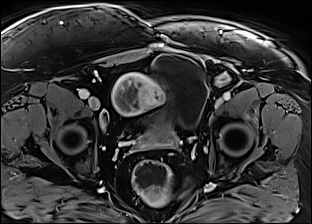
Picture 1: Axial slice of a post-contrast fat-suppressed T1-weighted MRI. 320 mm wide.
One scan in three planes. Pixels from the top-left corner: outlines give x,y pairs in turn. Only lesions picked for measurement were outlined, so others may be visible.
Pelvic lymph node: 1.1 cm in short axis; outline (104,108,109,115,106,132,104,133,99,123,99,115). Uterus: 9.4 cm in long axis; outline (128,72,148,74,169,88,176,109,173,120,173,129,178,138,176,147,143,149,129,153,138,137,146,130,146,118,164,104,135,115,124,116,112,105,110,95,114,83,120,75).
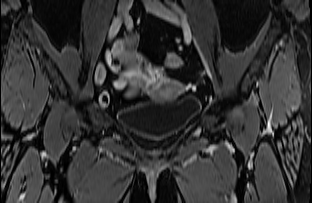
Picture 2: Coronal reformat of a post-contrast fat-suppressed T1-weighted MRI. 320 mm wide.
A pelvic lymph node is seen (1.9 × 1.2 cm); outline (103,90,105,90,108,92,109,102,107,107,103,108,99,104,99,95). The edge of the uterus is seen (10.0 cm in long axis); outline (116,39,121,39,123,46,138,53,153,65,162,66,165,75,179,80,185,86,193,84,196,86,195,90,180,93,173,102,146,102,151,99,147,92,157,88,148,81,142,91,126,93,133,86,112,71,105,55).
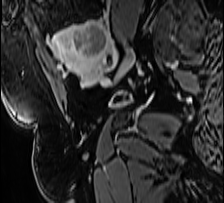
Picture 3: Post-contrast fat-suppressed T1-weighted MRI, sagittal reformat. 230 mm wide.
The picture shows the uterus, 7.2 × 6.2 cm; outline (100,21,110,33,118,53,115,67,95,83,79,81,80,78,57,57,51,41,55,33,74,23). Pelvic lymph node: 1.9 cm in short axis; outline (119,90,124,90,127,99,132,100,133,102,122,108,111,108,108,105,108,102,112,95).
Whole pelvic lymph node: 2.6 × 1.2 cm across and 2.0 cm from top to bottom; volume about 2.5 mL.